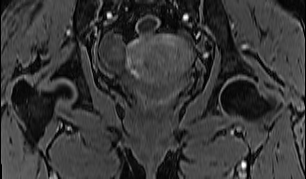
Coronal reformat of a post-contrast fat-suppressed T1-weighted MRI.
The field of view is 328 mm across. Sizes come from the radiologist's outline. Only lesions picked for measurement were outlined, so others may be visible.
The picture shows the outer part of the mass in the right ovary, 46 × 30 mm. A tumor in the uterus (part 1 of 2) is seen (7 × 3 mm). The picture shows a tumor in the uterus (part 2 of 2), 58 mm in long axis. Outer part of the left ovarian mass: 16 × 9 mm.
The tumor in the uterus proved to be endometrioid adenocarcinoma of the endometrium.